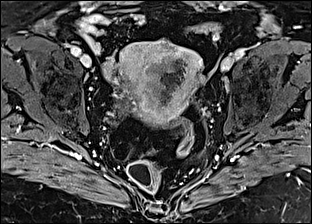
Picture 1: Post-contrast fat-suppressed T1-weighted MRI, axial slice. 279 mm wide.
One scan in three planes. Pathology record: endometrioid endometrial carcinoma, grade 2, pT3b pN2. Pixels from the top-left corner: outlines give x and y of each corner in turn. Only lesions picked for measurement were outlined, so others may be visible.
[{"finding": "uterus (wall and tumor together)", "details": "77 × 74 mm", "outline": "<outline>162 38 196 51 201 60 201 72 188 105 169 119 154 120 136 109 118 73 120 52 128 44 150 43</outline>"}]
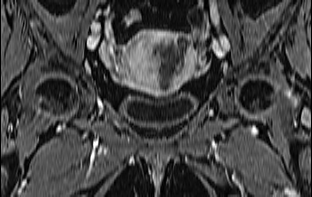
Picture 2: Post-contrast fat-suppressed T1-weighted MRI, coronal reformat. 279 mm wide.
[{"finding": "uterus (wall and tumor together)", "details": "74 mm in long axis", "outline": "<outline>140 29 167 29 191 36 200 64 194 78 172 95 134 91 118 73 126 45</outline>"}, {"finding": "region outlined as a left pelvic lymph node", "outline": "<outline>194 7 200 9 203 14 203 21 199 28 195 28 194 25 189 24 186 17 190 9</outline>"}]
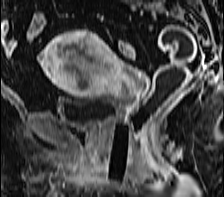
Picture 3: Sagittal reformat of a post-contrast fat-suppressed T1-weighted MRI. 200 mm wide.
[{"finding": "uterus (wall and tumor together)", "details": "81 mm in long axis", "outline": "<outline>71 29 92 31 120 59 121 90 99 95 71 95 56 86 42 72 37 59 38 54 52 38</outline>"}]
Whole uterus (wall and tumor together): 84 × 74 mm across and 60 mm from top to bottom; volume about 160 mL.